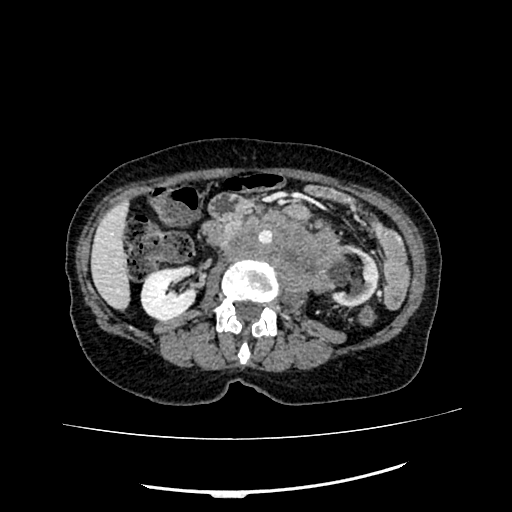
Axial slice of a contrast-enhanced CT, soft-tissue window (W 360, L 60).
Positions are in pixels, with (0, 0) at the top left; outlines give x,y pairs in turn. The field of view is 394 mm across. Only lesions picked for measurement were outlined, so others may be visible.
- Mass in the retroperitoneum: 9.3 cm in long axis, about 80 HU; outline (276,210,289,220,302,226,309,234,315,234,323,228,332,229,343,254,326,272,332,289,321,293,311,290,291,292,282,288,278,273,273,265,254,259,231,261,226,257,223,245,234,238,238,229,249,217,262,218,268,212)